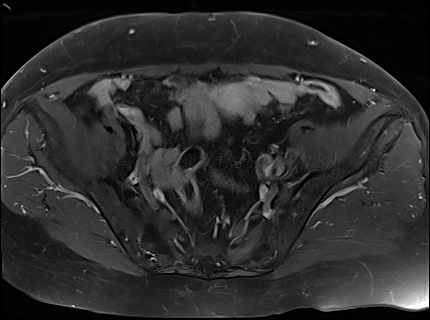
Picture 1: Post-contrast fat-suppressed T1-weighted MRI, axial slice.
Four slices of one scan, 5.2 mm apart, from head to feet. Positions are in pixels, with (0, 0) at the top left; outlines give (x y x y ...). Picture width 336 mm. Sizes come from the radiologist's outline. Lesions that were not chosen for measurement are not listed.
- Outer part of the uterus: 1.9 × 1.7 cm; outline (158 164 165 164 171 167 168 182 165 187 156 185 151 176 152 168)
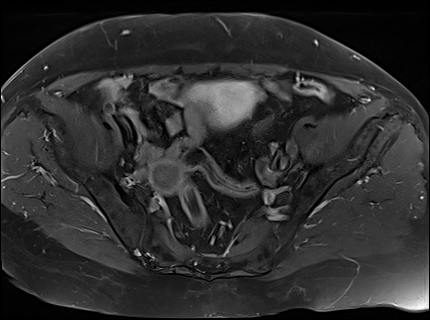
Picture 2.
- Edge of the uterus: 3.2 × 3.1 cm; outline (159 159 171 159 185 164 188 170 187 179 183 186 177 193 170 196 160 194 151 186 149 181 149 169 152 162)
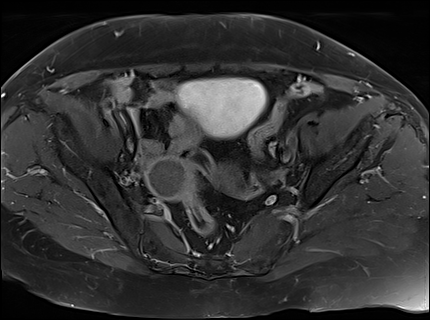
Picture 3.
- Edge of the uterus: 4.8 × 3.6 cm; outline (159 155 173 155 193 163 201 180 201 188 192 197 177 201 165 200 146 186 143 180 143 168 147 160)
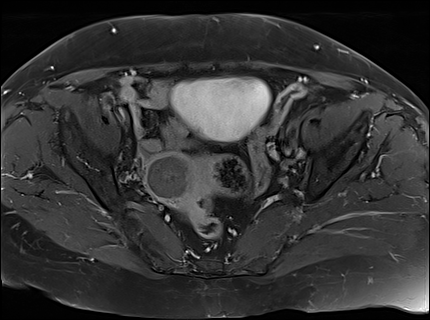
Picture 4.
- Tumor-bearing uterus: 8.6 × 5.3 cm; outline (175 150 194 155 226 152 234 153 244 161 250 174 251 185 247 192 238 196 214 198 210 213 199 220 192 220 149 195 143 184 143 172 147 158 156 152)
Tissue diagnosis of the tumor in the uterus: endometrioid adenocarcinoma of the endometrium.